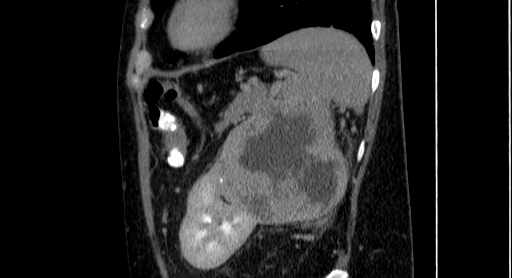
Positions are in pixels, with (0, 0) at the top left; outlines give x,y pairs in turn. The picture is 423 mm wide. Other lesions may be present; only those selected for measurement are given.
- Mass in the left kidney: 118 × 107 mm; outline (284,97,324,98,335,125,335,148,346,157,347,178,342,196,323,217,279,224,257,223,243,209,228,201,217,183,213,165,227,135,250,115,249,111,251,106,258,102)
The mass in the left kidney proved to be clear cell renal cell carcinoma.
Sagittal reformat of a delayed-phase CT, soft-tissue window.